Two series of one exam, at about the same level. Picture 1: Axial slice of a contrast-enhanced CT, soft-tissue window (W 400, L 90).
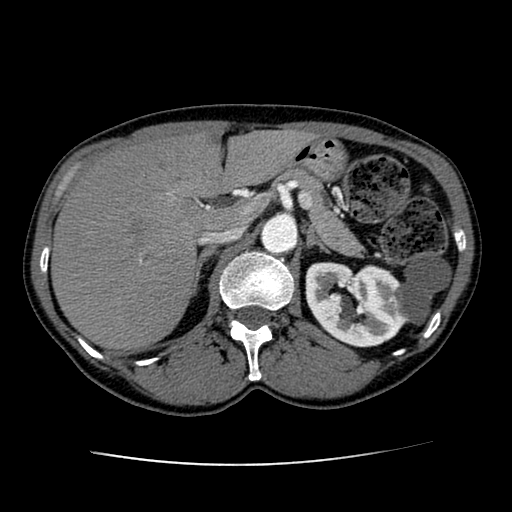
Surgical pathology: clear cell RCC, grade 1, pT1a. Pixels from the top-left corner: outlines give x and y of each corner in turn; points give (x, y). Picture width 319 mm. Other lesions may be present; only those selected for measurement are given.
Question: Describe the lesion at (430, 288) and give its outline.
Answer: Mass in the left kidney, 45 × 28 mm, about 30 HU; <outline>434 255 448 264 450 280 431 298 425 322 420 324 407 321 396 309 395 290 404 282 405 269 410 261 421 256</outline>.
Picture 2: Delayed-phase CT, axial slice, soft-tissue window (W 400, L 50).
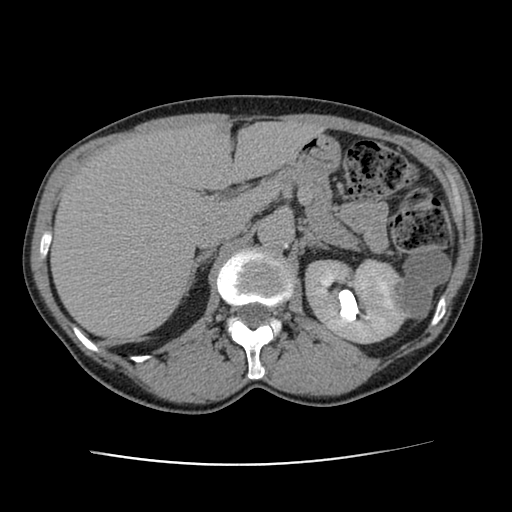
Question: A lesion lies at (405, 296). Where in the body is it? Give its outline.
Answer: Mass in the left kidney, 47 mm in long axis, mean 30 HU; <outline>434 249 448 258 450 264 449 277 434 287 426 316 413 318 400 314 391 304 390 296 395 283 403 275 404 263 408 256 417 251</outline>.
Mean attenuation of the mass in the left kidney: 30 HU on picture 1 and 30 HU on picture 2 (delayed phase).